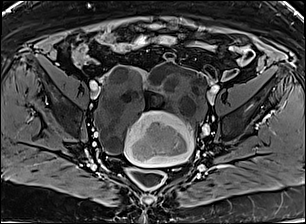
Picture 1: Axial slice of a post-contrast fat-suppressed T1-weighted MRI. 328 mm wide.
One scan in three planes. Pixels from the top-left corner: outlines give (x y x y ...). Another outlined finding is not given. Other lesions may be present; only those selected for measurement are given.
A right ovarian mass is seen (9.9 × 5.0 cm); outline (117 65 135 66 144 72 144 106 127 130 121 154 110 154 104 152 101 145 95 111 109 70). Tumor in the uterus: 6.0 cm in long axis; outline (157 121 173 127 185 141 186 151 180 155 154 155 143 161 136 159 131 152 132 142 144 133 151 122). The picture shows a left ovarian lesion, 7.8 × 5.4 cm; outline (171 61 208 76 207 109 202 121 191 123 163 107 162 104 156 106 151 105 153 93 144 86 146 74 154 65).
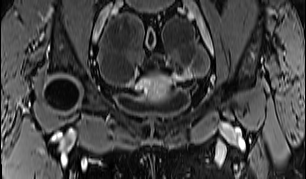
Picture 2: Coronal reformat of a post-contrast fat-suppressed T1-weighted MRI. 328 mm wide.
A right ovarian mass is seen (8.4 × 5.1 cm); outline (130 11 143 23 142 48 145 55 133 83 127 87 114 87 102 78 99 70 98 45 106 23 119 13). Left ovarian lesion: 7.3 × 6.6 cm; outline (172 17 182 17 193 25 198 42 205 47 209 56 209 67 204 77 197 77 190 66 184 67 182 72 174 72 170 67 159 61 155 62 159 68 144 70 143 67 151 52 161 54 166 51 161 35 166 21).
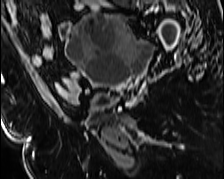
Picture 3: Post-contrast fat-suppressed T1-weighted MRI, sagittal reformat. 240 mm wide.
A right ovarian mass is seen (9.7 × 8.0 cm); outline (86 13 122 13 135 36 153 45 151 59 140 74 124 83 96 87 65 55 64 47 75 24).
Over the whole scan the right ovarian mass measures 10.0 × 4.8 cm across and 8.4 cm from top to bottom, about 190 mL.
Tissue diagnosis of the tumor in the uterus: endometrial carcinoma, endometrioid type.